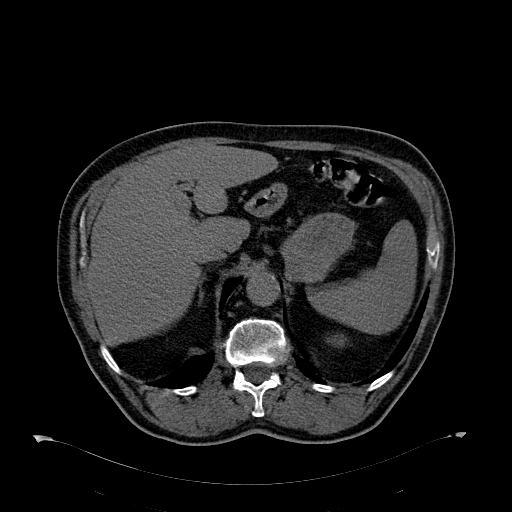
Axial slice of a contrast-enhanced CT (delayed phase), soft-tissue window (W 450, L 110), mean of 3 thin slices.
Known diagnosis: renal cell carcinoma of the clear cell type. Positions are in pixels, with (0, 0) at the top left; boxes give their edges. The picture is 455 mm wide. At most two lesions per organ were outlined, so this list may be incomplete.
[{"finding": "retroperitoneal lymph node", "details": "9 mm in short axis, mean −5 HU", "box": "(left=261, top=243, right=274, bottom=256)"}]